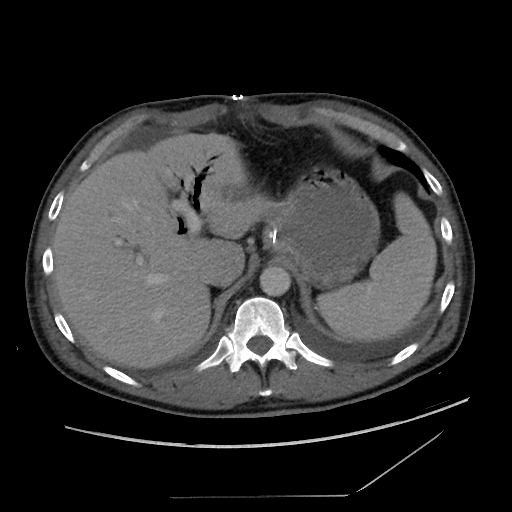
Picture 1: Axial slice of a contrast-enhanced CT, soft-tissue window (W 450, L 110).
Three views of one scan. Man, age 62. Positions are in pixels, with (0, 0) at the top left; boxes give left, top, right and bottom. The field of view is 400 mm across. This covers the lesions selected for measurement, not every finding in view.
Measured lesion:
- Hepatic mass: 32 mm in long axis, about 55 HU; <box>217 181 257 203</box>
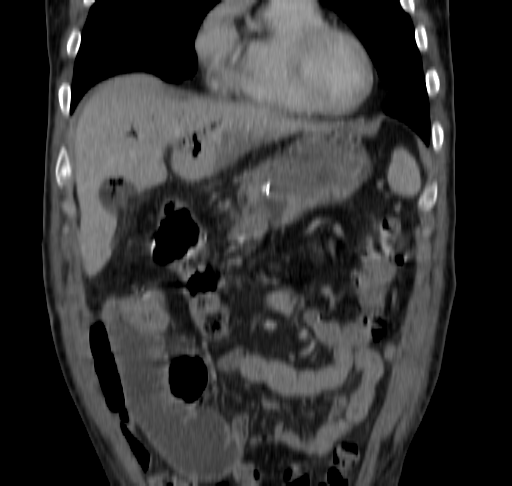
Picture 2: Contrast-enhanced CT, coronal reformat, soft-tissue window (W 450, L 110).
- Hepatic mass: 44 mm in long axis, about 55 HU; <box>210 131 257 168</box>
- Pancreatic mass: 30 × 19 mm, about 70 HU; <box>230 217 266 239</box>
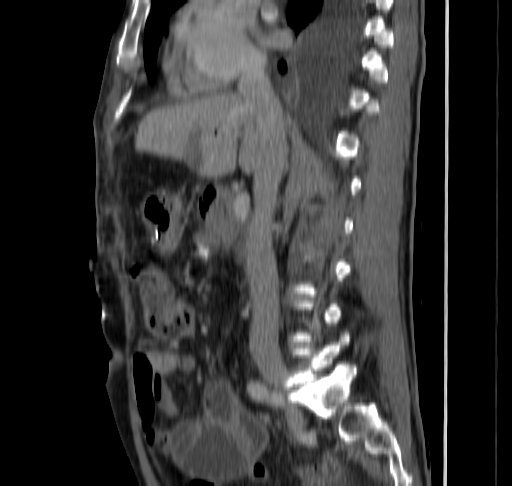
Picture 3: Sagittal reformat of a contrast-enhanced CT, soft-tissue window (W 450, L 110).
- Hepatic mass: 31 × 18 mm, about 50 HU; <box>182 131 205 168</box>
- Edge of the pancreatic mass: 22 × 11 mm; <box>195 230 220 248</box>
Over the whole scan the hepatic mass measures 32 × 17 mm across and 30 mm from top to bottom, about 11 mL.
Pathology of the pancreatic mass: pancreatic ductal adenocarcinoma.